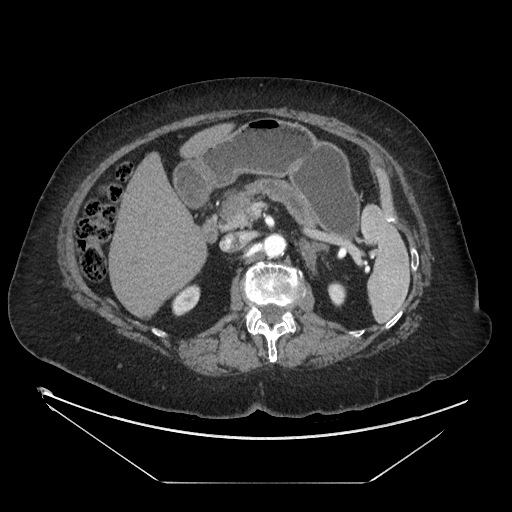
Picture 1: Contrast-enhanced CT (arterial phase), axial slice, soft-tissue window (W 400, L 40).
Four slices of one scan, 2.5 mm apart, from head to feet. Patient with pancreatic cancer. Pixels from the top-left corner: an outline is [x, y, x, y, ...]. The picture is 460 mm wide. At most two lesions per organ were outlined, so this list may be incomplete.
[{"finding": "mass in the pancreas", "details": "46 × 20 mm, about 45 HU", "outline": "[253, 182, 260, 184, 261, 193, 249, 196, 250, 206, 226, 219, 223, 219, 219, 207, 227, 193, 231, 192, 241, 192, 244, 186]"}]
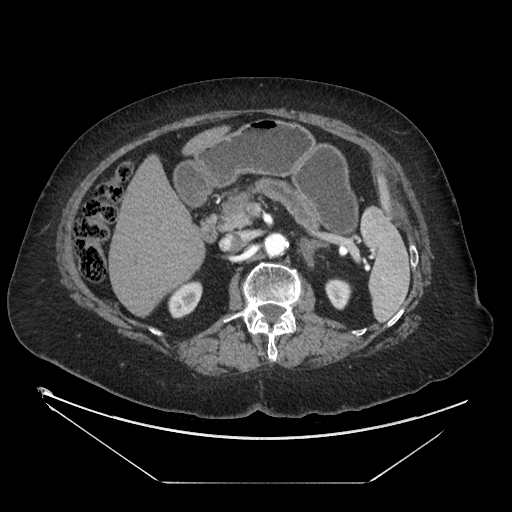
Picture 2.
[{"finding": "mass in the pancreas", "details": "24 mm in long axis, averaging 45 HU", "outline": "[239, 193, 246, 193, 248, 204, 245, 211, 239, 213, 226, 211, 224, 203, 227, 198]"}]
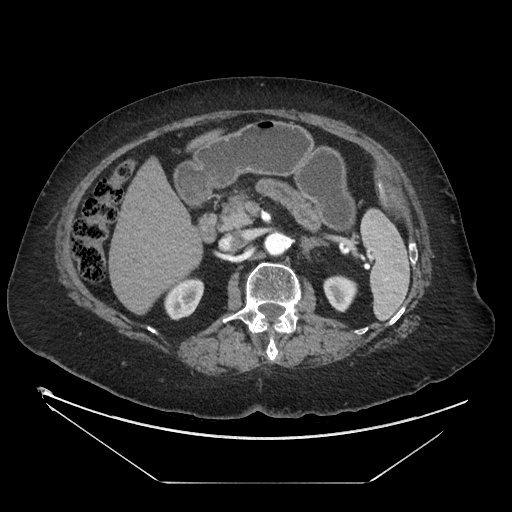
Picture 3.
[{"finding": "mass in the pancreas", "details": "24 × 13 mm, mean 45 HU", "outline": "[239, 195, 243, 197, 243, 203, 239, 212, 229, 215, 223, 214, 223, 208, 232, 197]"}]
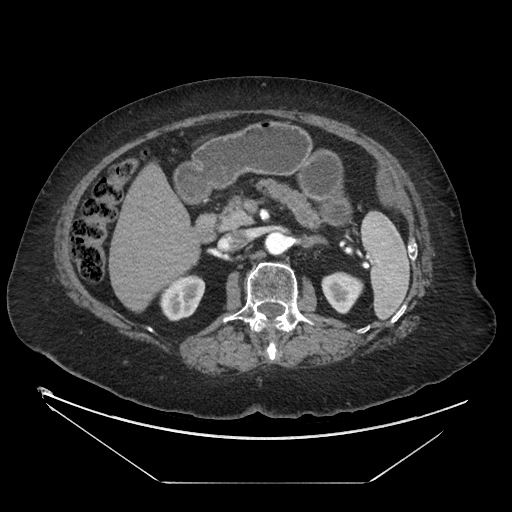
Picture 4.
[{"finding": "outer part of the mass in the pancreas", "details": "20 mm in long axis", "outline": "[234, 197, 239, 198, 241, 203, 241, 208, 227, 215, 225, 215, 224, 210, 231, 198]"}]